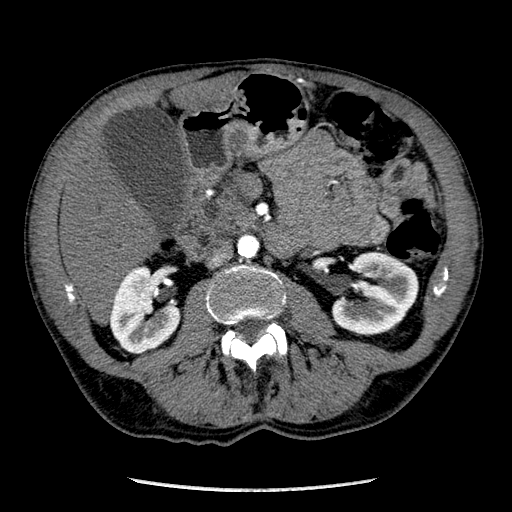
Picture 1: Axial slice of an arterial-phase CT, soft-tissue window (W 300, L 70).
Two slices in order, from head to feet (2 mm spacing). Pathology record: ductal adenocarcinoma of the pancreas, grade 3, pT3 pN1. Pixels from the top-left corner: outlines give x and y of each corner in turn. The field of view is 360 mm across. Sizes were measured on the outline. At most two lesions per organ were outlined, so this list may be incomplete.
FINDINGS: Tumor in the head of the pancreas: 34 mm in long axis, about 55 HU; <outline>226 191 234 192 256 214 255 226 241 233 213 231 209 227 209 222 214 217 221 215 218 196</outline>.
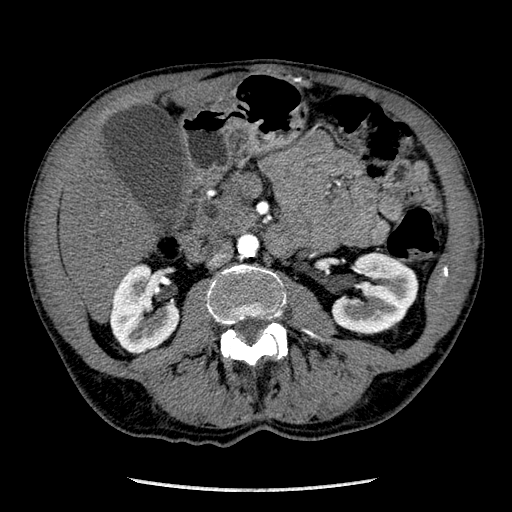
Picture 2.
FINDINGS: Tumor in the head of the pancreas: 35 × 33 mm, about 55 HU; <outline>229 188 234 190 258 214 258 219 252 228 234 234 221 234 211 229 212 219 218 216 222 209 219 198 223 189</outline>.